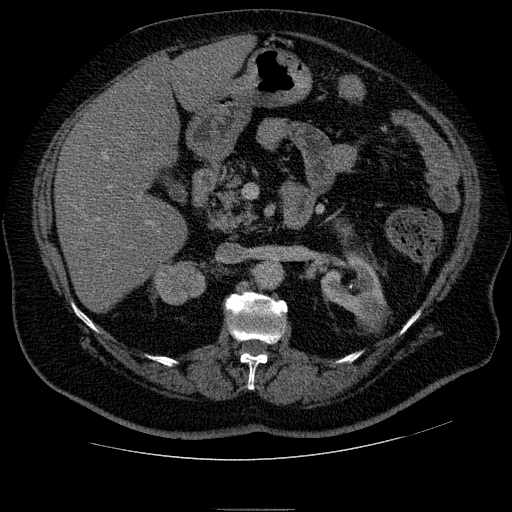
Picture 1: Axial slice of a contrast-enhanced CT, soft-tissue window (W 450, L 110).
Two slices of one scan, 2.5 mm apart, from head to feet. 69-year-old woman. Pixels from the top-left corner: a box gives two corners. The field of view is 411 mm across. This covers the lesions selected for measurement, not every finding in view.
FINDINGS:
1. The picture shows a tumor in the right kidney, 43 × 35 mm, averaging 85 HU; box x1=154 y1=262 x2=205 y2=304.
2. Outer part of the left renal mass: 34 × 27 mm; box x1=357 y1=292 x2=387 y2=332.
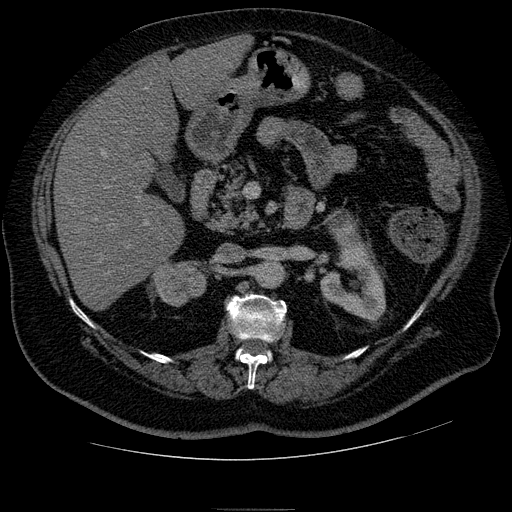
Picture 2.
FINDINGS:
1. Tumor in the right kidney: 45 mm in long axis, mean 80 HU; box x1=152 y1=262 x2=206 y2=305.
2. Outer part of the left renal mass: 18 × 13 mm; box x1=362 y1=294 x2=380 y2=314.
IMPRESSION: Tissue diagnosis of the tumor in the right kidney: renal cell carcinoma of the clear cell type.